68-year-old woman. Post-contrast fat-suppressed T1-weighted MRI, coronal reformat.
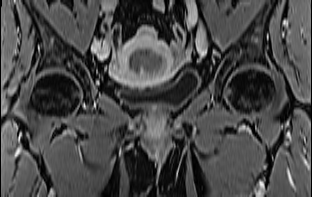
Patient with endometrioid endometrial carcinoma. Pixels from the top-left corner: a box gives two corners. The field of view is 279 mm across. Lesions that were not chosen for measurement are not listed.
FINDINGS: The picture shows the tumor-bearing uterus, 60 × 47 mm; box x1=110 y1=38 x2=175 y2=89.